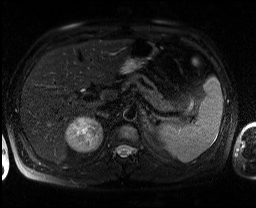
Picture 1: Fat-suppressed T2-weighted MRI, axial slice.
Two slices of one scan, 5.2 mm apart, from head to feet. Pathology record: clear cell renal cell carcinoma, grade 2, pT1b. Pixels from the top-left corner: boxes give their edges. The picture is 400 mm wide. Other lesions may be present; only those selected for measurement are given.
FINDINGS: Tumor in the right kidney: 62 × 58 mm; box (left=65, top=115, right=103, bottom=151).
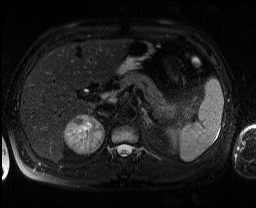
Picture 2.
FINDINGS: A tumor in the right kidney is seen (64 mm in long axis); box (left=64, top=114, right=103, bottom=153).